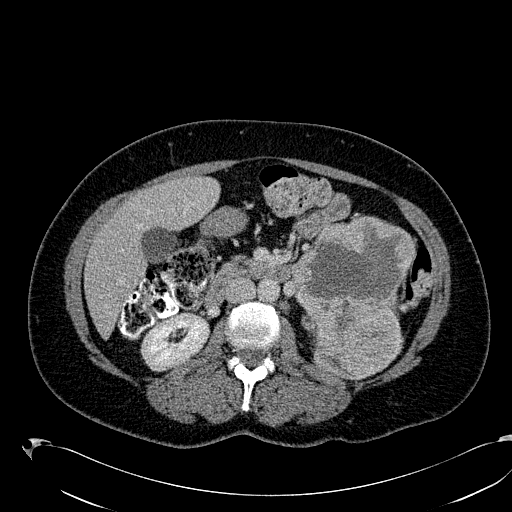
Picture 1: CT, axial slice, soft-tissue window (W 360, L 60).
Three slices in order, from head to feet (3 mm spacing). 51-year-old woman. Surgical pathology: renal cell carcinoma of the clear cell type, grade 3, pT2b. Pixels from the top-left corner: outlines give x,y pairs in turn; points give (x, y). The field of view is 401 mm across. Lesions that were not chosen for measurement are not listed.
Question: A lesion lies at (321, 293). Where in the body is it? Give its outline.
Answer: Mass in the left kidney, 12.7 × 8.5 cm, mean 70 HU; outline (373,217,399,228,412,237,415,252,396,292,395,313,402,340,401,350,395,359,383,368,358,377,339,359,321,349,317,337,317,324,297,299,294,280,300,259,322,230,357,218).
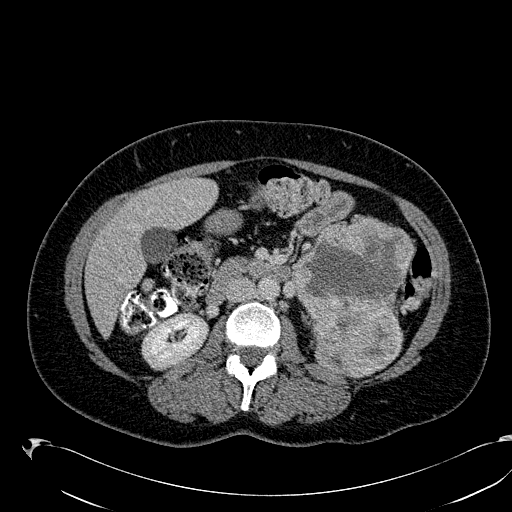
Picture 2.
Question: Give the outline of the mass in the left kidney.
Answer: Outline (370,217,403,230,412,244,412,255,394,295,401,338,400,350,382,367,356,376,349,374,342,360,323,346,313,316,298,298,295,273,300,258,328,224,354,223), 12.6 cm in long axis, averaging 70 HU.
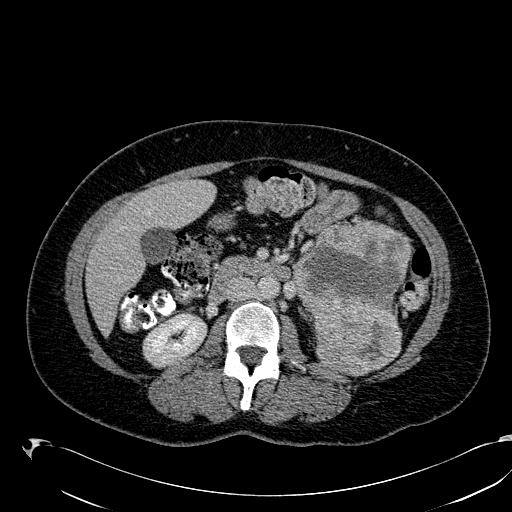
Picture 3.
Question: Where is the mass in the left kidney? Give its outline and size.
Answer: Outline (372,222,398,230,407,241,410,255,406,271,391,299,400,335,399,350,387,363,356,376,347,372,342,357,328,347,319,333,314,315,299,297,294,273,299,259,328,226,334,224,356,226), 12.2 × 8.4 cm, mean 70 HU.